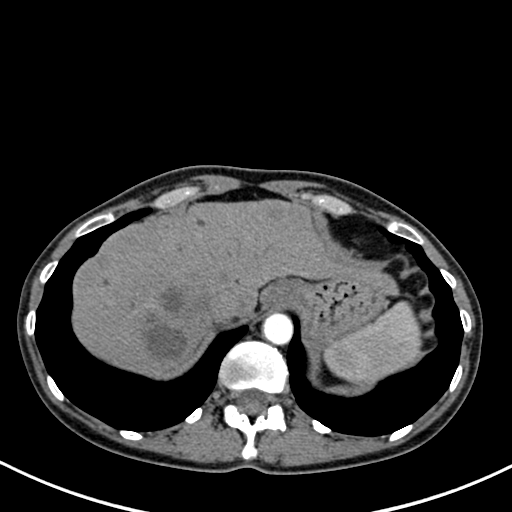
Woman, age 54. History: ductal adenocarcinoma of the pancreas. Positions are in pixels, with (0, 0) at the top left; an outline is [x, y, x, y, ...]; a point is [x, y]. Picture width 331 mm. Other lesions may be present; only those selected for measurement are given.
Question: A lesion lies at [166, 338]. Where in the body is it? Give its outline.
Answer: Mass in the liver (no. 1), 42 × 30 mm; outline [154, 311, 187, 331, 191, 344, 187, 357, 183, 362, 171, 366, 160, 366, 143, 356, 134, 339, 135, 322, 139, 314].
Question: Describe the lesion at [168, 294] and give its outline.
Answer: Mass in the liver (no. 2), 31 mm in long axis; outline [177, 278, 193, 279, 201, 284, 204, 291, 204, 306, 195, 315, 178, 318, 170, 317, 162, 312, 158, 303, 158, 294, 160, 288, 167, 282].
Contrast-enhanced CT, axial slice, soft-tissue window.